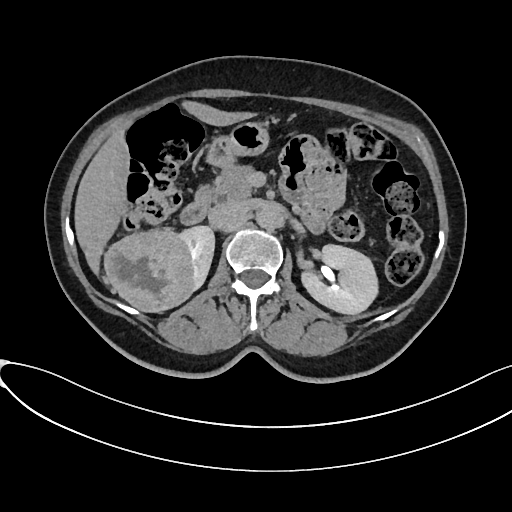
Picture 1: Delayed-phase CT, axial slice, soft-tissue window.
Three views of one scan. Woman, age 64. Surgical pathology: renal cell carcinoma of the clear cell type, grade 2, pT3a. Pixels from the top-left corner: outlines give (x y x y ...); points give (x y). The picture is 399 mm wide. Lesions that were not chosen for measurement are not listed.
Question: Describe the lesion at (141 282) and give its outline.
Answer: Right renal mass, 73 × 66 mm; outline (163 228 175 232 185 242 193 262 193 286 187 298 173 307 145 310 125 300 114 288 105 269 104 259 108 248 123 238 134 233).
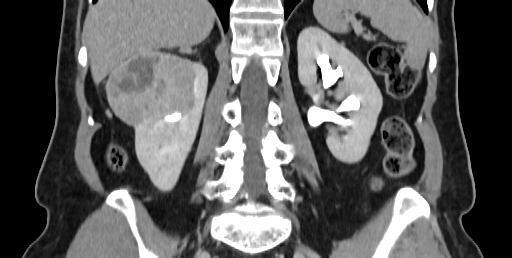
Picture 2: Coronal reformat of a contrast-enhanced CT (delayed phase), soft-tissue window.
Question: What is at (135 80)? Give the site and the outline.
Answer: Right renal mass, 72 × 55 mm; outline (143 50 161 50 190 62 196 77 189 111 175 111 134 126 123 122 110 105 106 88 108 79 123 58).
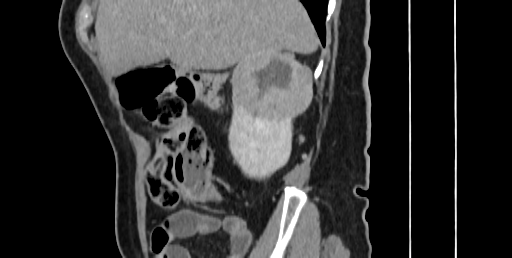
Picture 3: Contrast-enhanced CT (delayed phase), sagittal reformat, soft-tissue window.
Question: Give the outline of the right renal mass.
Answer: Outline (261 50 277 50 310 70 311 93 306 108 292 118 278 122 238 113 231 83 237 62), 66 mm in long axis.
Whole right renal mass: 74 × 66 × 60 mm (long axis, short axis, height); volume about 140 mL.